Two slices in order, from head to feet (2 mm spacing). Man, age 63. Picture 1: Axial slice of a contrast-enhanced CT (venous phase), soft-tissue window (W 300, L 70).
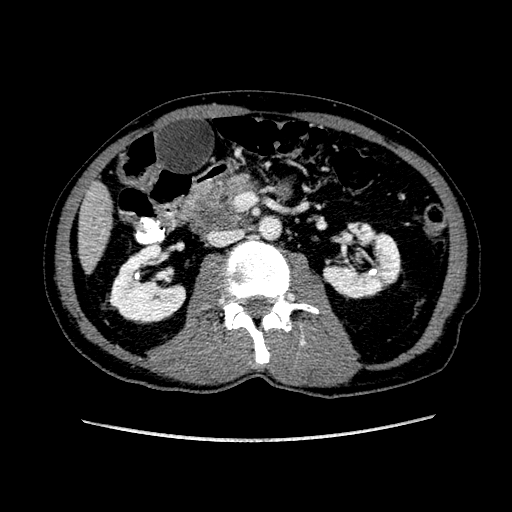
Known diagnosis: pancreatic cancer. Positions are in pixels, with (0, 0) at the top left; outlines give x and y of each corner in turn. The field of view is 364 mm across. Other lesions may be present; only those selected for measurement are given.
FINDINGS: A pancreatic mass is seen (34 mm in long axis, averaging 55 HU); <outline>221 206 237 210 247 215 249 221 247 226 241 228 217 230 209 228 203 224 202 214 208 208</outline>.
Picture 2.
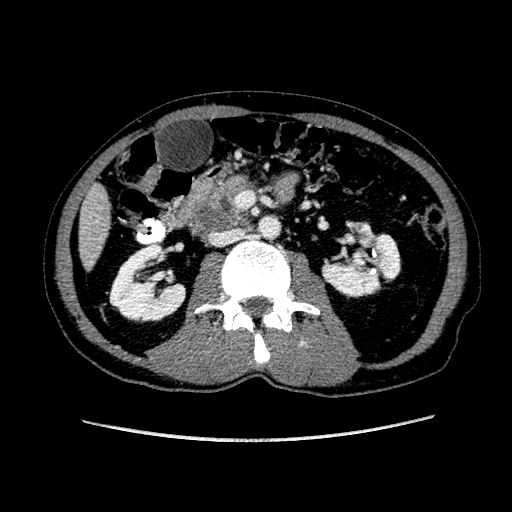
FINDINGS: The picture shows a pancreatic mass, 37 × 18 mm, about 60 HU; <outline>206 207 228 209 235 207 249 214 250 220 242 226 215 231 209 230 199 220 199 213</outline>.